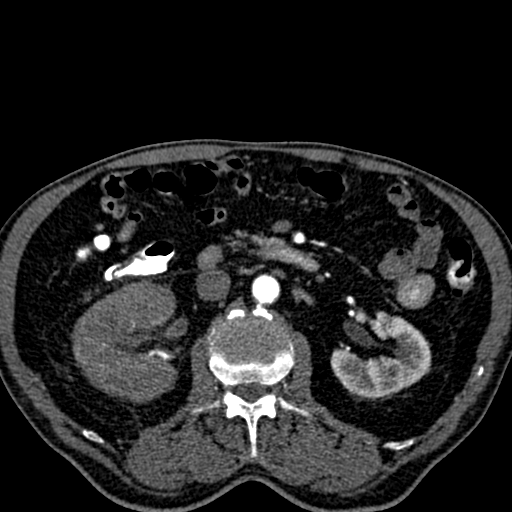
Picture 1: Axial slice of an arterial-phase CT, soft-tissue window (W 450, L 110).
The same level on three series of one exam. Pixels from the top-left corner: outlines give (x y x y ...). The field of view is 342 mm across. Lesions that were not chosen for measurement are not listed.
FINDINGS: The region outlined for the tumor in the right kidney is seen (82 × 78 mm, averaging 55 HU); outline (134 283 160 284 172 289 176 300 175 312 161 324 145 331 144 341 136 346 144 356 170 366 175 373 172 387 158 398 147 401 126 400 97 386 74 360 71 341 71 331 82 312 116 290).
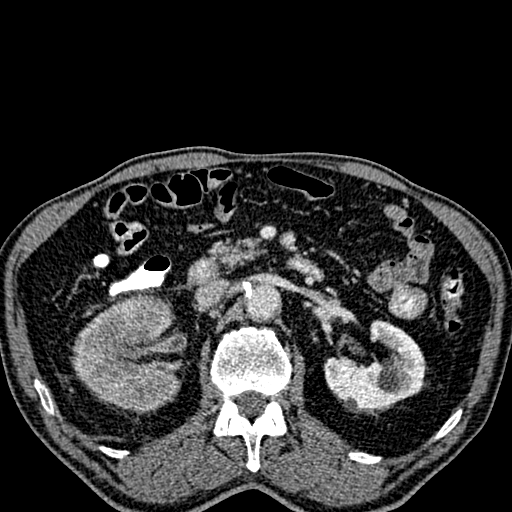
Picture 2: Axial slice of a contrast-enhanced CT (venous phase), soft-tissue window (W 360, L 60).
FINDINGS: The region outlined for the tumor in the right kidney is seen (78 × 75 mm, mean 90 HU); outline (135 297 154 297 169 309 168 324 162 333 153 337 129 343 123 348 123 354 133 363 156 366 170 371 177 380 176 391 167 401 151 408 130 408 102 400 84 385 78 374 74 359 75 342 85 325 111 306).
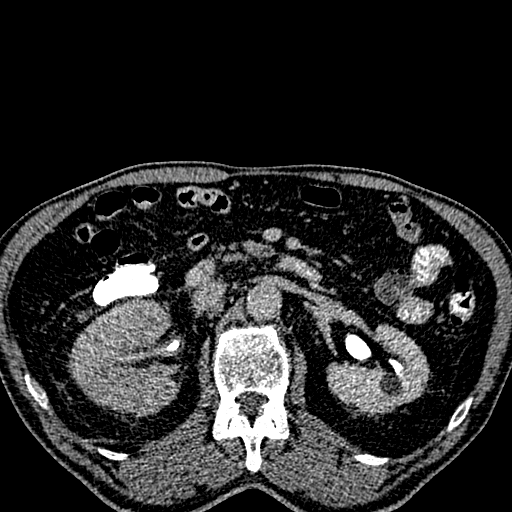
Picture 3: Contrast-enhanced CT (delayed phase), axial slice, soft-tissue window (W 300, L 70).
FINDINGS: The region outlined for the tumor in the right kidney is seen (79 × 79 mm, about 80 HU); outline (129 301 155 301 167 310 170 318 167 329 155 342 121 361 125 369 143 369 156 363 165 363 175 367 176 374 174 379 180 386 180 392 176 398 154 412 120 413 104 407 87 396 70 369 71 348 78 335 108 311).
Mean attenuation of the region outlined for the tumor in the right kidney: 55 HU on picture 1 (arterial phase), 90 HU on picture 2 (venous phase) and 80 HU on picture 3 (delayed phase).
IMPRESSION: The tumor in the right kidney proved to be renal cell carcinoma of the clear cell type.